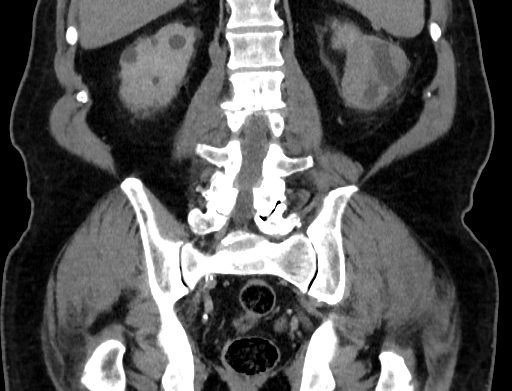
Coronal reformat of a contrast-enhanced CT (delayed phase), soft-tissue window.
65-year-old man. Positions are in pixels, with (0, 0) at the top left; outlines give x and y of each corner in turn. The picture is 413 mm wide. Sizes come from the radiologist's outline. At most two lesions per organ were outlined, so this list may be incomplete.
- Tumor in the left kidney: 63 mm in long axis; <outline>362 36 375 36 403 50 407 58 407 69 401 82 375 109 362 109 346 103 341 88 349 43</outline>
The tumor in the left kidney proved to be renal cell carcinoma of the clear cell type.